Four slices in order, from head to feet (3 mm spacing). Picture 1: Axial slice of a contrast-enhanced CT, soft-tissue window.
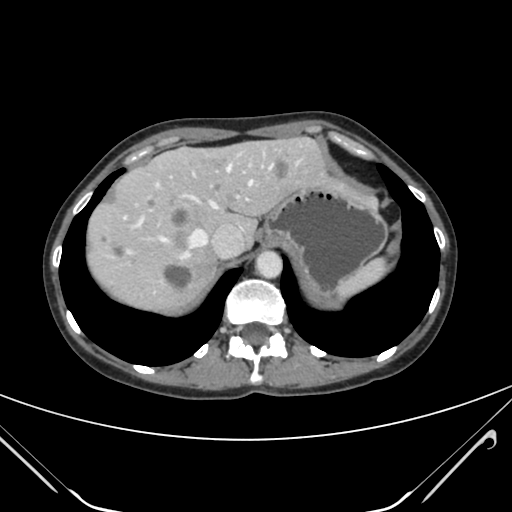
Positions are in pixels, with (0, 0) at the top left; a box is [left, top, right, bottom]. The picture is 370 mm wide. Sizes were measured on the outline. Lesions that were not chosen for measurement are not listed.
- Lesion in the liver: 2.3 × 1.9 cm; box [162, 263, 192, 290]
- Outer part of the hepatic mass: 1.5 cm in long axis; box [172, 230, 186, 249]
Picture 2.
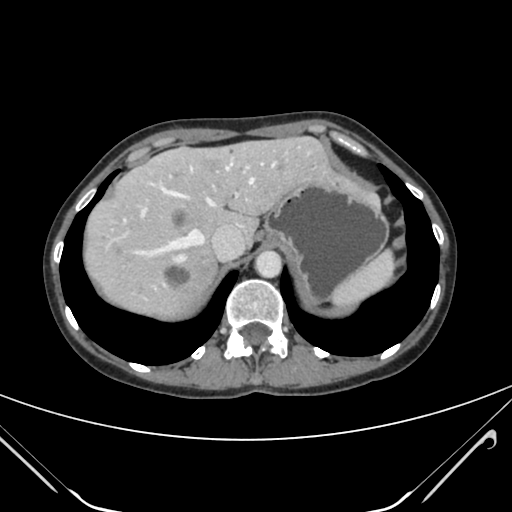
- Lesion in the liver: 2.0 × 1.7 cm; box [164, 266, 190, 290]
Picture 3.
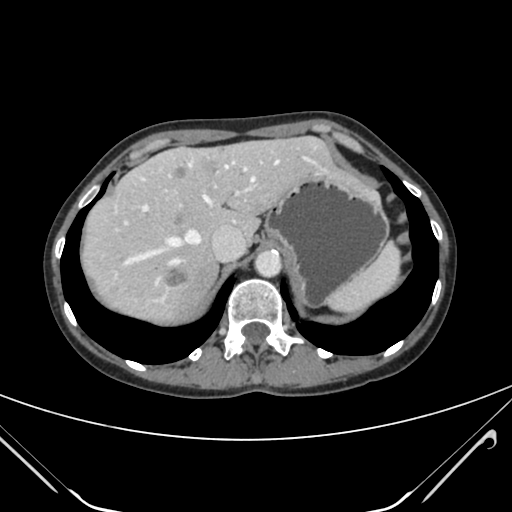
- Lesion in the liver: 1.5 × 1.4 cm; box [166, 268, 186, 287]
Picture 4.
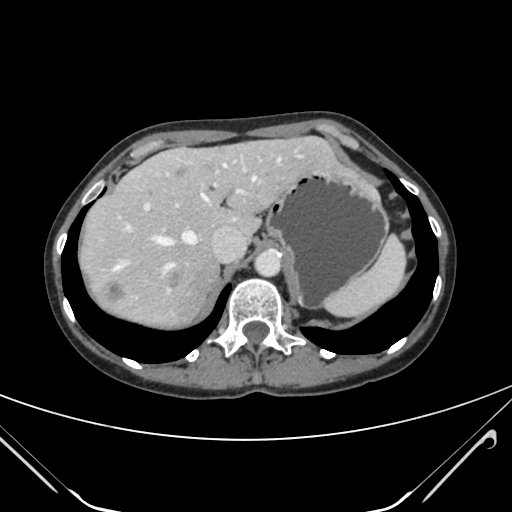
- Edge of the lesion in the liver: 1.2 × 1.1 cm; box [168, 271, 181, 286]